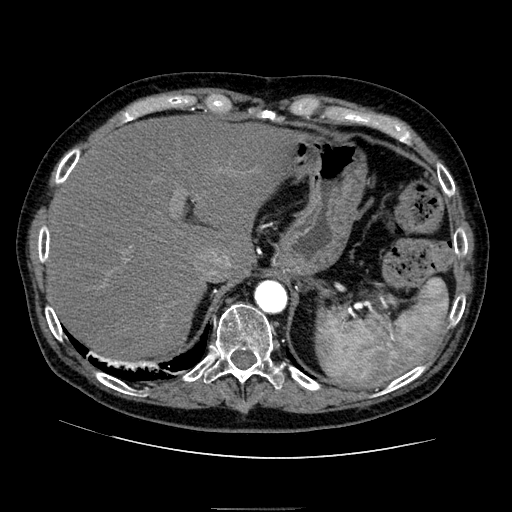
Picture 1: Axial slice of a contrast-enhanced CT (arterial phase), soft-tissue window (W 360, L 60).
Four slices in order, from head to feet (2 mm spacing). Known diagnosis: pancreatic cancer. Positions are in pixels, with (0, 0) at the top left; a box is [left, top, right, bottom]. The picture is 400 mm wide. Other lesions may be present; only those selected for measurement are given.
[{"finding": "outer part of the pancreatic mass", "details": "26 × 20 mm", "box": "[369, 288, 400, 313]"}]
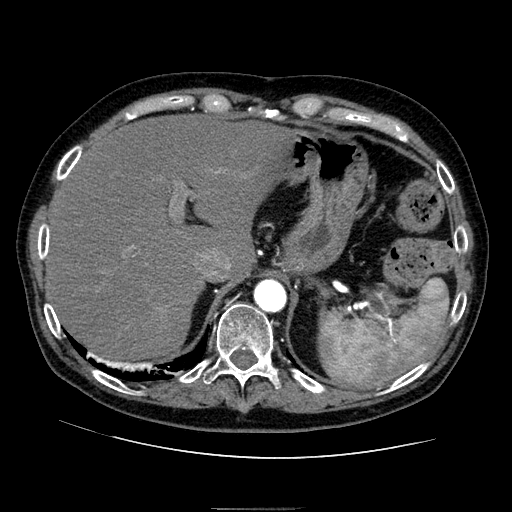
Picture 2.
[{"finding": "edge of the pancreatic mass", "details": "35 × 23 mm", "box": "[362, 285, 401, 315]"}]
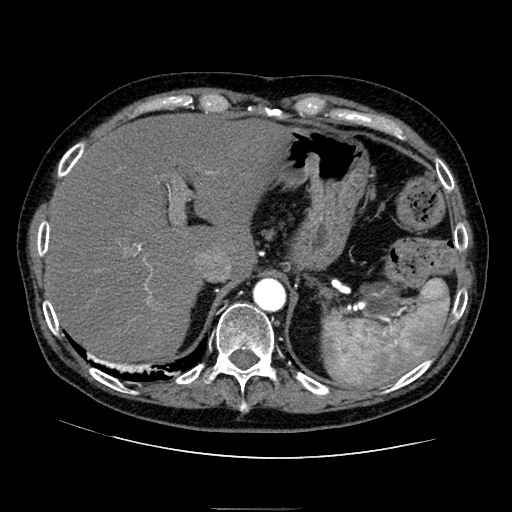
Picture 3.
[{"finding": "edge of the pancreatic mass", "details": "36 mm in long axis", "box": "[358, 281, 401, 317]"}]
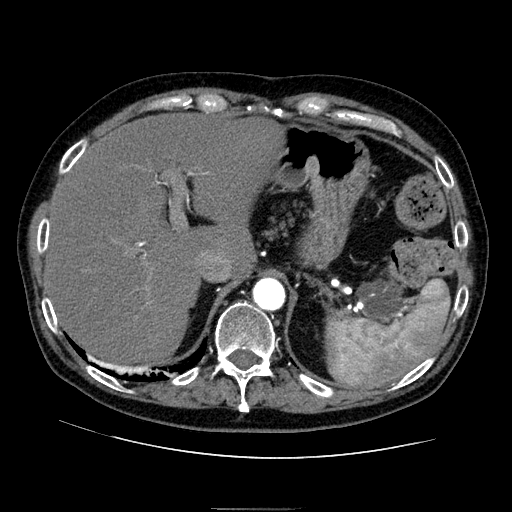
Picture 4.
[{"finding": "pancreatic mass", "details": "38 × 35 mm, mean 20 HU", "box": "[357, 279, 402, 322]"}]